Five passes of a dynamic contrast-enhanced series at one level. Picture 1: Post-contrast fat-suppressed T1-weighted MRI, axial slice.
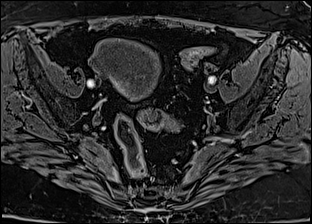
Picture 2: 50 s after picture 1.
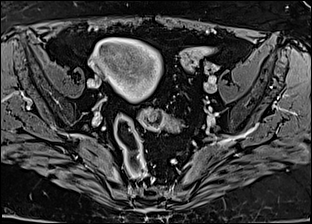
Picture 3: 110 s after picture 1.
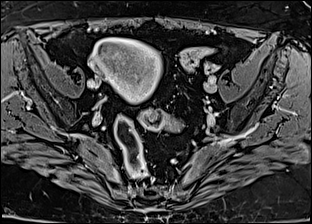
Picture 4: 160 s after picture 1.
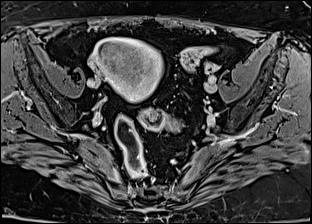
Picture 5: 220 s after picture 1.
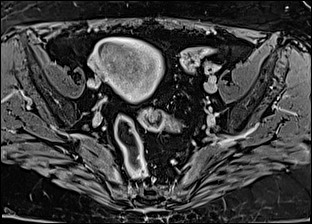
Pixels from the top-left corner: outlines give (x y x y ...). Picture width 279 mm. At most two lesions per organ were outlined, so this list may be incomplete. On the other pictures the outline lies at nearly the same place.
[{"finding": "uterus (wall and tumor together)", "details": "6.7 × 5.2 cm", "outline": "(107 38 131 38 147 43 160 53 163 69 150 96 130 102 110 86 93 60 93 49 98 41)"}]
Compared with picture 1, the uterus (wall and tumor together) has a signal of 2.2× on picture 2, 2.3× on picture 3, 2.2× on picture 4 and 2.3× on picture 5.
The tumor in the uterus proved to be endometrioid adenocarcinoma of the endometrium.